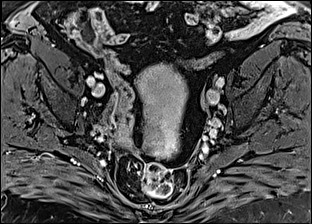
Axial slice of a post-contrast fat-suppressed T1-weighted MRI.
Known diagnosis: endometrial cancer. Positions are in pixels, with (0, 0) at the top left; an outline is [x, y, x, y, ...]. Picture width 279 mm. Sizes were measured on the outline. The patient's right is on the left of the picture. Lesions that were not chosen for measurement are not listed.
[{"finding": "uterus", "details": "84 × 44 mm", "outline": "[162, 64, 174, 67, 186, 86, 186, 103, 178, 133, 178, 150, 171, 157, 166, 157, 164, 153, 163, 134, 156, 124, 146, 114, 136, 87, 139, 73, 151, 66]"}]